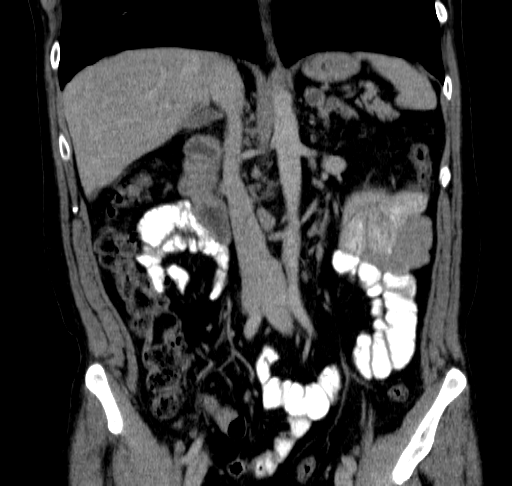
Contrast-enhanced CT, coronal reformat, soft-tissue window (W 300, L 70).
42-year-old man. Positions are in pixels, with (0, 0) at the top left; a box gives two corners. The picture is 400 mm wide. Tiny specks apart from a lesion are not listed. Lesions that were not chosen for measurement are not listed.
The picture shows the outer part of the retroperitoneal lymph node (no. 1), 4 mm in short axis; box x1=258 y1=177 x2=268 y2=181. The picture shows a retroperitoneal lymph node (no. 2), 22 × 13 mm, averaging 60 HU; box x1=256 y1=207 x2=275 y2=231.